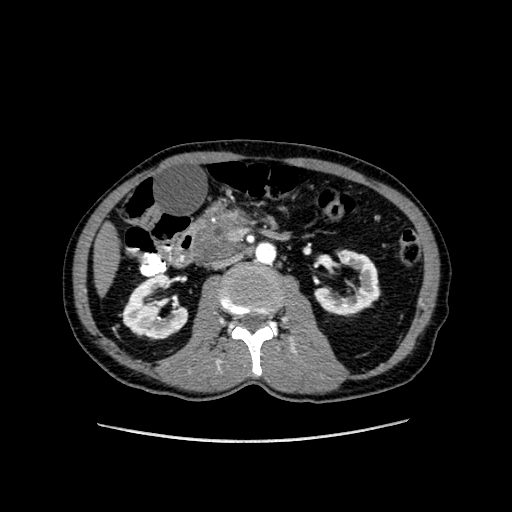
Picture 1: Axial slice of a contrast-enhanced CT (arterial phase), soft-tissue window (W 350, L 50).
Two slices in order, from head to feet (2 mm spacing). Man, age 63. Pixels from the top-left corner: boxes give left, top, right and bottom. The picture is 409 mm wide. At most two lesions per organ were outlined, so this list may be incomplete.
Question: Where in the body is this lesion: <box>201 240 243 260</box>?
Answer: Mass in the pancreas, 35 × 17 mm, averaging 40 HU.
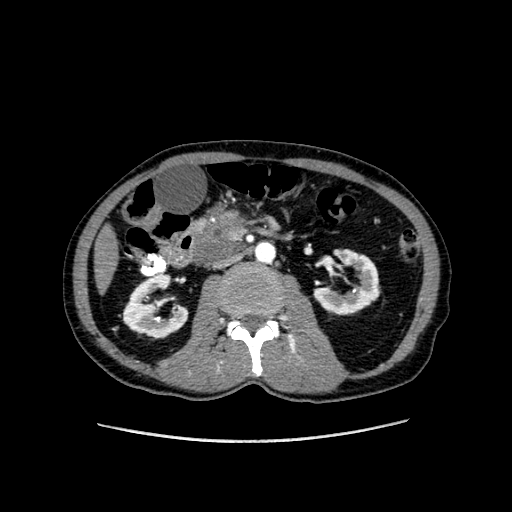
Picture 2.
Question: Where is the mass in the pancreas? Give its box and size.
Answer: <box>202 238 245 259</box>, 36 × 18 mm, averaging 40 HU.